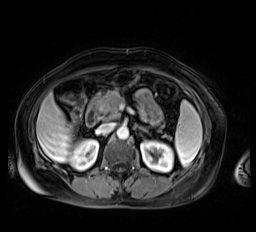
Picture 1: Post-contrast fat-suppressed T1-weighted MRI, axial slice.
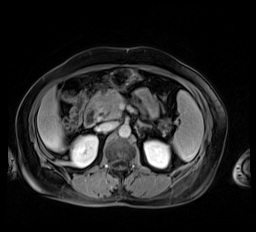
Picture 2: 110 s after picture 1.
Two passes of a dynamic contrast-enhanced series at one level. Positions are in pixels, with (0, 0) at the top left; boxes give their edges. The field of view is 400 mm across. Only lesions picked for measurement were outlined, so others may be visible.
The picture shows a mass in the pancreas, 39 mm in long axis; box (left=101, top=92, right=121, bottom=113).